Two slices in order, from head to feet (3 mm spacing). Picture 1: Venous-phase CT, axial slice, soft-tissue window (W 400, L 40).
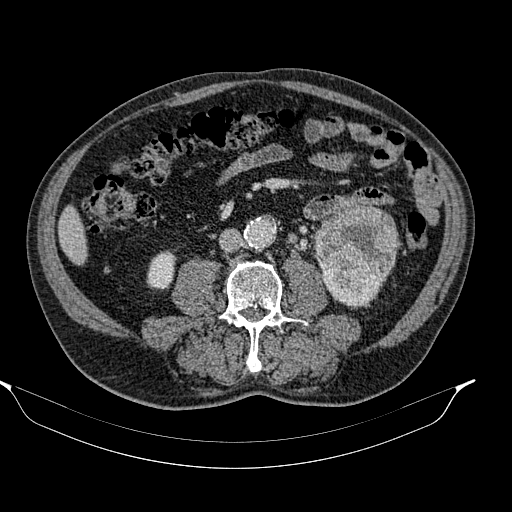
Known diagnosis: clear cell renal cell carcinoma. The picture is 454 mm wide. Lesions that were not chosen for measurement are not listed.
Selected for measurement: Mass in the left kidney: 76 mm in long axis, averaging 65 HU.
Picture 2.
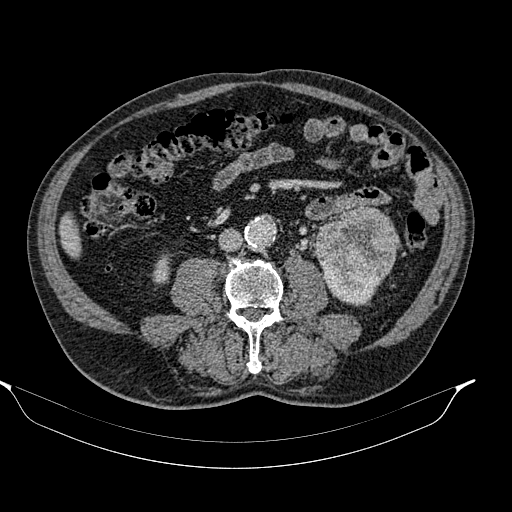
A mass in the left kidney is seen (74 × 66 mm, mean 65 HU).